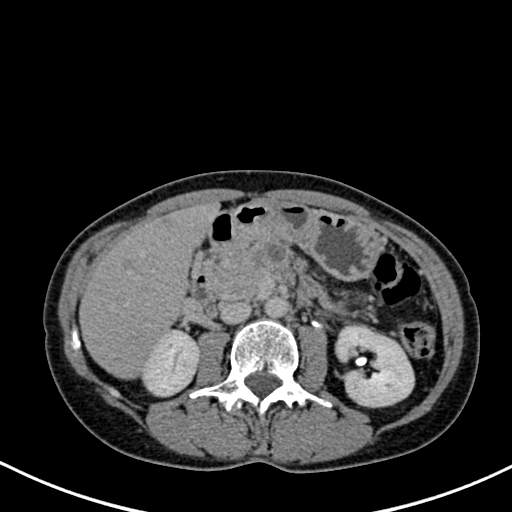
Picture 1: Axial slice of a contrast-enhanced CT, soft-tissue window.
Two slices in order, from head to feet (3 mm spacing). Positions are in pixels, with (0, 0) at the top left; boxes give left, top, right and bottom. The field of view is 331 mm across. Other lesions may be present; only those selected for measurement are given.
Tumor in the head of the pancreas: 22 × 19 mm; <box>261 243 292 270</box>.
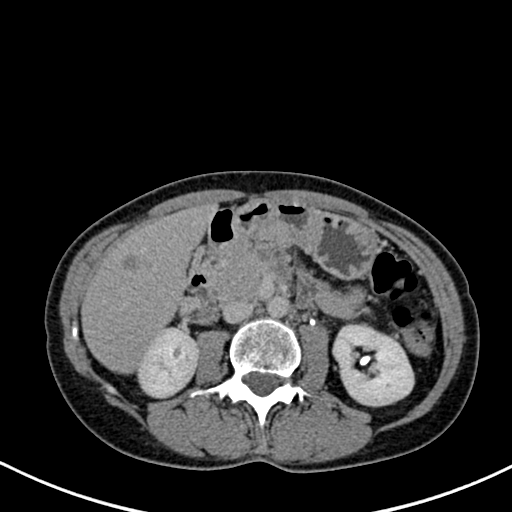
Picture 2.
The edge of the tumor in the head of the pancreas is seen (14 mm in long axis); <box>269 248 289 265</box>.
The tumor in the head of the pancreas proved to be pancreatic ductal adenocarcinoma.